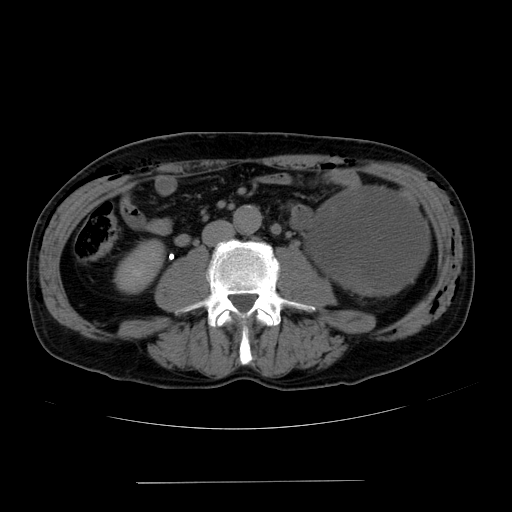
Picture 1: Axial slice of a contrast-enhanced CT, soft-tissue window.
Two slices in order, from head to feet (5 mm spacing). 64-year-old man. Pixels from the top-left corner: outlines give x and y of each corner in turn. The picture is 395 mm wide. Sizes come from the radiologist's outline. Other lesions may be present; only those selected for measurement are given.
- Mass in the left kidney: 98 × 86 mm; <outline>360 186 385 186 401 192 421 212 429 230 429 252 418 275 402 289 385 295 372 296 343 286 317 267 305 247 305 230 315 211 334 195</outline>
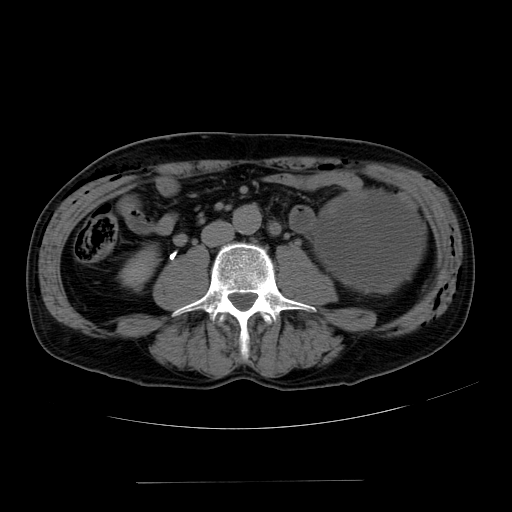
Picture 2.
- Mass in the left kidney: 90 × 79 mm; <outline>360 189 380 190 406 200 419 212 425 226 425 248 415 270 400 285 383 292 363 290 346 284 323 266 315 252 311 233 317 214 334 196</outline>